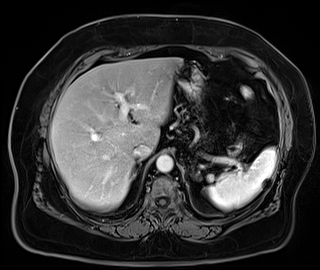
Picture 1: Axial slice of a post-contrast fat-suppressed T1-weighted MRI.
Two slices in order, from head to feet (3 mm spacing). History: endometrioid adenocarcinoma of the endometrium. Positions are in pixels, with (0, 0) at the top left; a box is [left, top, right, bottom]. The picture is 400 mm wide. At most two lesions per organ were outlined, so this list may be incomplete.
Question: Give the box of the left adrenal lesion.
Answer: Box [190, 172, 202, 181], 17 mm in long axis.
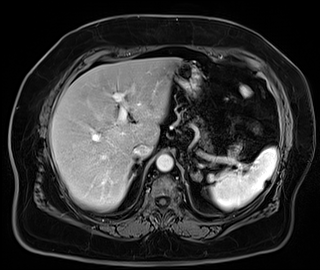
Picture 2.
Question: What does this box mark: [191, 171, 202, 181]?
Answer: Left adrenal lesion, 15 mm in long axis.